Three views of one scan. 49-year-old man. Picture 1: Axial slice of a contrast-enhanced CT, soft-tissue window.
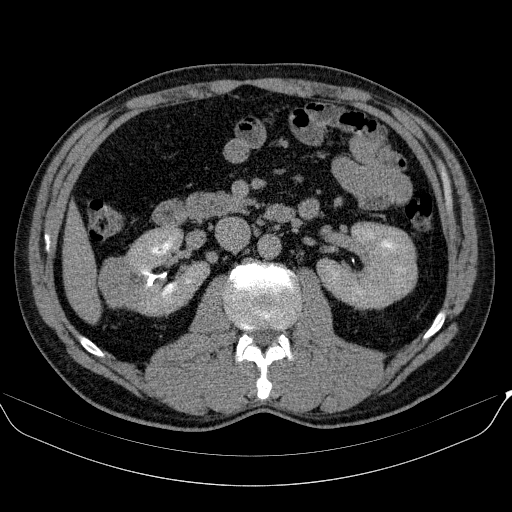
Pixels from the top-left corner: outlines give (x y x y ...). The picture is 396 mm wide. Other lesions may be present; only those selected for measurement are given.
Measured lesion: The picture shows a right renal mass, 41 × 40 mm; outline (123 256 148 275 147 284 141 294 114 308 105 301 98 287 97 275 106 258).
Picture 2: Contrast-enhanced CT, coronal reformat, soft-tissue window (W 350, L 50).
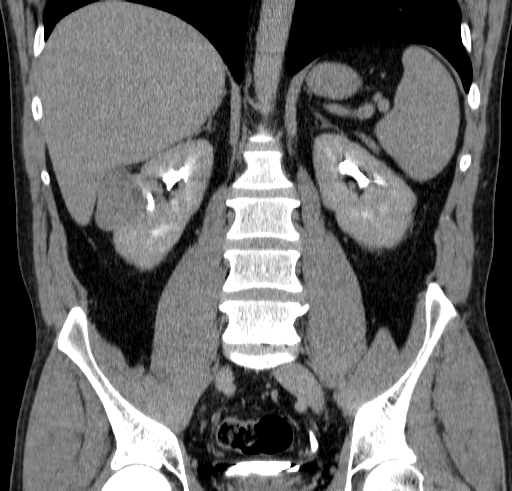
The picture shows a right renal mass, 54 × 39 mm; outline (116 167 130 167 142 195 147 198 146 204 139 206 115 230 102 230 95 218 95 207 106 173).
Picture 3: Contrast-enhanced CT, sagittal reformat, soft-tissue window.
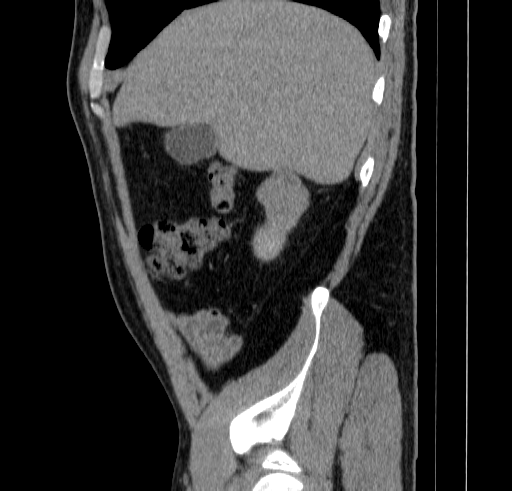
Right renal mass: 49 mm in long axis; outline (279 169 295 171 309 194 307 206 291 230 282 230 267 219 255 192 262 180).
In three dimensions the right renal mass is 43 × 40 × 50 mm (long axis, short axis, height), with a volume near 32 mL.
The right renal mass proved to be clear cell renal cell carcinoma.